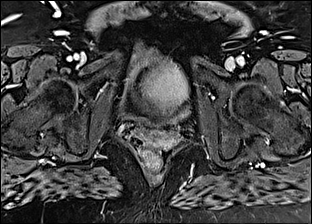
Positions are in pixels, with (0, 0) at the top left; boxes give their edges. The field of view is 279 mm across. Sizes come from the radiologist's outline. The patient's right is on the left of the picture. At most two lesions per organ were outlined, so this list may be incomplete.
The outer part of the uterus (part 1 of 2) is seen (31 × 17 mm); box (left=146, top=131, right=180, bottom=149). Outer part of the uterus (part 2 of 2): 47 × 42 mm; box (left=142, top=61, right=188, bottom=111).
Axial slice of a post-contrast fat-suppressed T1-weighted MRI.